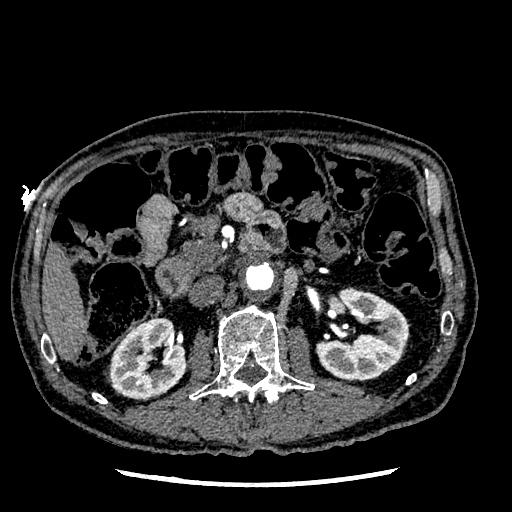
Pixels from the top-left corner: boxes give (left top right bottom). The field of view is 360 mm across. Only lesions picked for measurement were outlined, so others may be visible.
- Pancreatic head mass: 2.6 × 2.2 cm, averaging 45 HU; box (180 240 216 272)
Pathology of the pancreatic head mass: ductal adenocarcinoma of the pancreas.
Contrast-enhanced CT (arterial phase), axial slice, soft-tissue window (W 300, L 70).